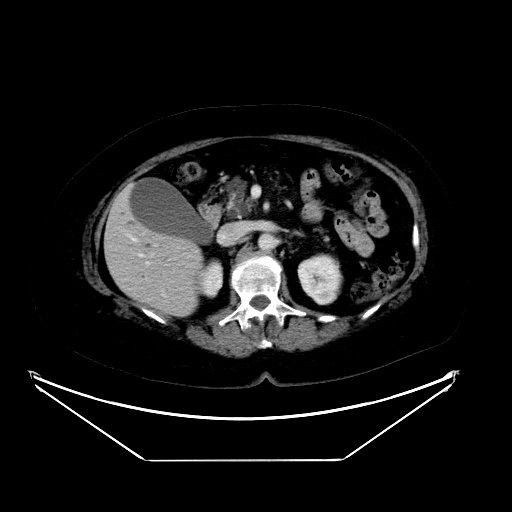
Picture 1: Contrast-enhanced CT, axial slice, soft-tissue window (W 300, L 70).
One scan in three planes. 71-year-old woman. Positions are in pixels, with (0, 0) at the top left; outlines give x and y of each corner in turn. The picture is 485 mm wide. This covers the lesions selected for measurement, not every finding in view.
Selected for measurement: The picture shows a pancreatic head mass, 4.1 cm in long axis; <outline>235 175 240 175 247 182 244 199 249 207 250 211 248 214 242 217 235 208 231 193 226 186 227 179</outline>.
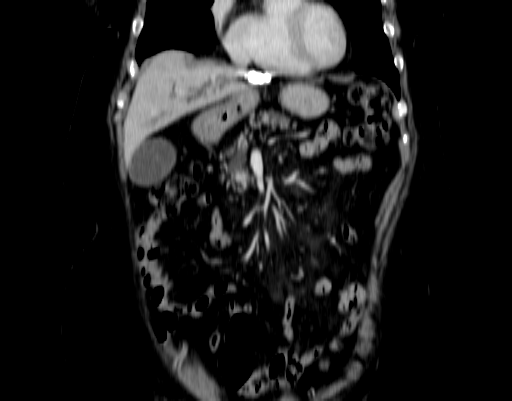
Picture 2: Coronal reformat of a contrast-enhanced CT, soft-tissue window.
A pancreatic head mass is seen (2.7 × 2.2 cm); <outline>229 150 245 151 246 156 244 163 247 167 247 170 231 170 229 163 231 159 227 154 227 151</outline>.
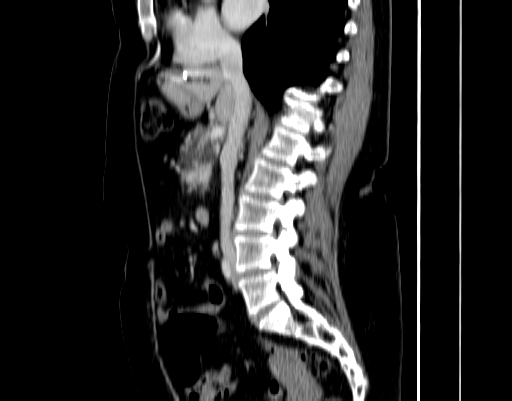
Picture 3: Sagittal reformat of a contrast-enhanced CT, soft-tissue window.
Pancreatic head mass: 3.9 × 2.3 cm; <outline>207 142 210 143 216 151 212 165 200 165 196 170 182 170 181 166 178 165 180 159 176 154 181 150 198 150 202 147 203 143</outline>.
Over the whole scan the pancreatic head mass measures 4.1 × 2.1 cm across and 2.8 cm from top to bottom, about 8.3 mL.
Tissue diagnosis of the pancreatic head mass: ductal adenocarcinoma of the pancreas.